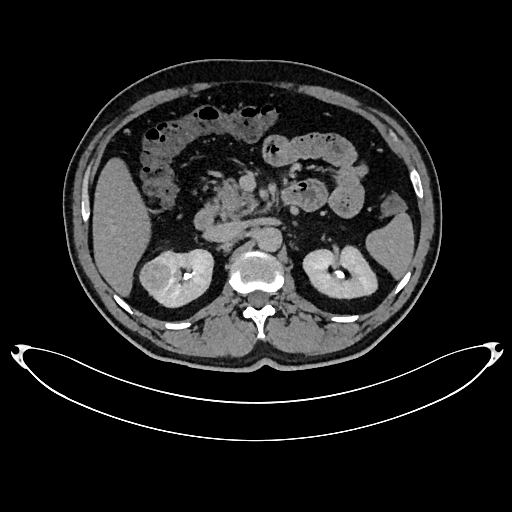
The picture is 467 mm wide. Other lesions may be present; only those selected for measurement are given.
FINDINGS: Mass in the right kidney: 30 × 28 mm.
IMPRESSION: Pathology of the mass in the right kidney: clear cell renal cell carcinoma.
Axial slice of a delayed-phase CT, soft-tissue window (W 350, L 50).